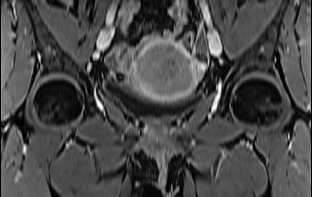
TECHNIQUE: Post-contrast fat-suppressed T1-weighted MRI, coronal reformat.
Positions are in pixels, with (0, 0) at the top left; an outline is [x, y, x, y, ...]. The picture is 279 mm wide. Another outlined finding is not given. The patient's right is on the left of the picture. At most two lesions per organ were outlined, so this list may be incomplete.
FINDINGS: The tumor-bearing uterus is seen (63 × 59 mm); outline [152, 38, 173, 38, 195, 61, 192, 64, 198, 81, 190, 93, 179, 102, 153, 102, 138, 91, 133, 81, 132, 59].
IMPRESSION: Tissue diagnosis of the tumor in the uterus: endometrioid endometrial carcinoma.